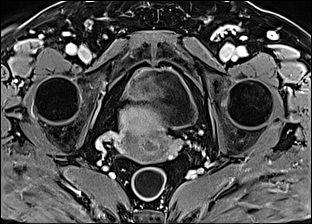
Post-contrast fat-suppressed T1-weighted MRI, oblique axial slice.
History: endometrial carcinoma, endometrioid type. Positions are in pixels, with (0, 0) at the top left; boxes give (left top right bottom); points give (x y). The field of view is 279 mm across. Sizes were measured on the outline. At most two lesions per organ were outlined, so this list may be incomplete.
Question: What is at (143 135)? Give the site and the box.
Answer: Outer part of the tumor in the uterus, 21 mm in long axis; box (128 118 148 139).